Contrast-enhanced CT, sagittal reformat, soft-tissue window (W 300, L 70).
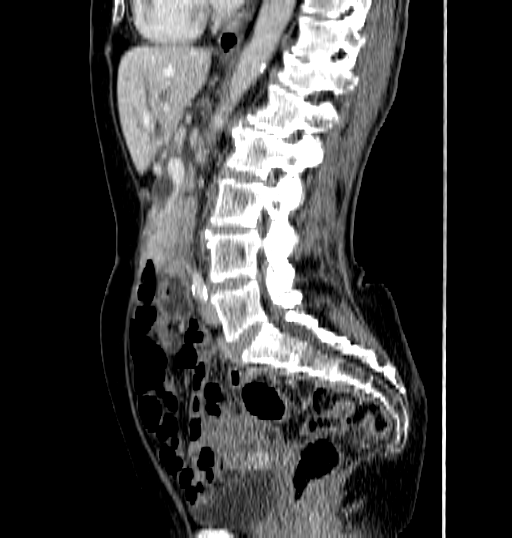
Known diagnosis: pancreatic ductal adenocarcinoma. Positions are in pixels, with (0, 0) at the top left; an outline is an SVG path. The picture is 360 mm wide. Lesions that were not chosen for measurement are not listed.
- Tumor in the pancreas: 4.9 × 2.1 cm, about 95 HU; outline M183 188L185 195L196 206L192 225L179 250L173 255H165L155 250L162 240L156 236L171 211L168 206L175 203Z